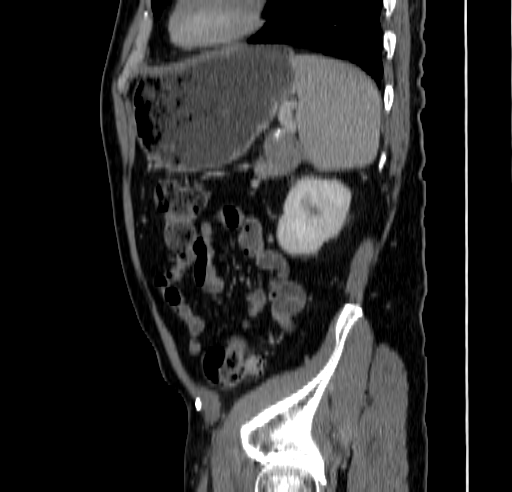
Venous-phase CT, sagittal reformat, soft-tissue window.
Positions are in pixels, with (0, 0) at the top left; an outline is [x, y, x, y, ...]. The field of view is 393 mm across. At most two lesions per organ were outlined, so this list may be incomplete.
- Mass in the tail of the pancreas: 46 × 36 mm; outline [273, 129, 287, 129, 308, 149, 304, 159, 289, 174, 275, 179, 257, 178, 255, 164, 264, 154, 266, 134]
Pathology of the mass in the tail of the pancreas: pancreatic ductal adenocarcinoma.